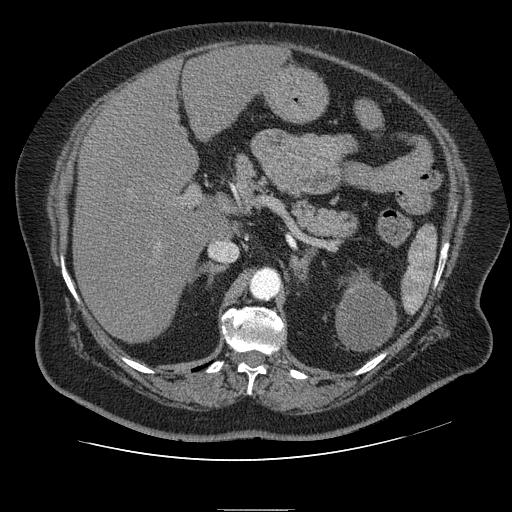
Picture 1: Contrast-enhanced CT, axial slice, soft-tissue window (W 400, L 40).
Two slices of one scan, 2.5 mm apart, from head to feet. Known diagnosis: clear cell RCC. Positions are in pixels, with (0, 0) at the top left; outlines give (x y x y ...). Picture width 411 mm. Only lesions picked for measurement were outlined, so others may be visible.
- Mass in the left adrenal gland: 2.2 cm in long axis, mean 35 HU; outline (293 255 296 255 303 260 307 266 308 277 304 280 299 280 295 277 290 267 289 260)
- Mass in the left kidney: 5.7 × 4.8 cm, averaging 20 HU; outline (363 282 382 286 391 297 395 306 395 321 383 344 372 349 354 350 338 339 335 311 342 295 352 285)
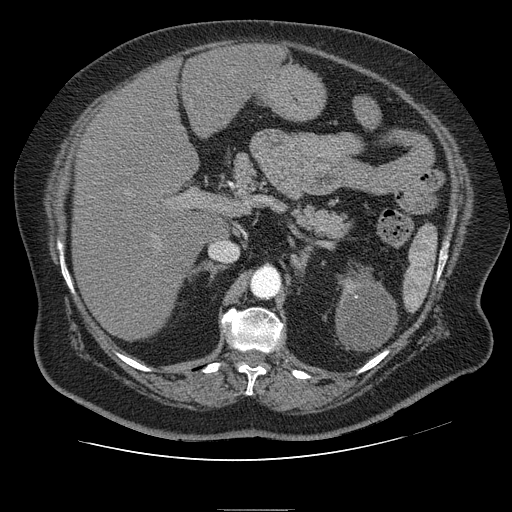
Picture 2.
- Outer part of the mass in the left adrenal gland: 1.9 × 0.8 cm; outline (292 255 297 256 304 268 303 276 298 276 295 274 291 264)
- Mass in the left kidney: 5.8 cm in long axis, mean 20 HU; outline (363 281 375 282 391 294 396 306 396 319 389 337 381 345 371 350 354 350 342 345 336 337 335 311 344 290)